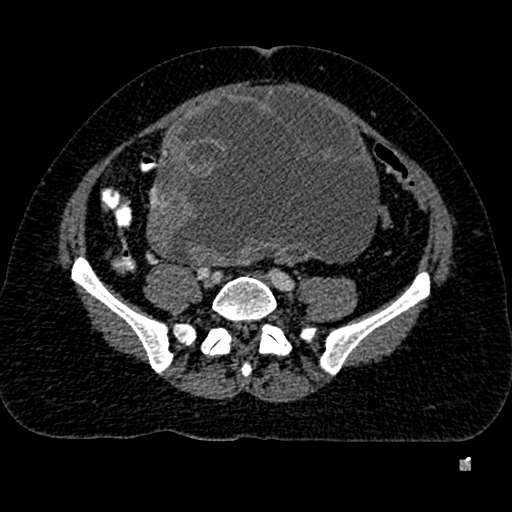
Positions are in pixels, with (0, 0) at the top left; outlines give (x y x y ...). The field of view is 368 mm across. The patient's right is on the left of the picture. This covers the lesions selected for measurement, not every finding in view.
Uterus with the tumor inside it: 17.1 × 13.3 cm; outline (254 86 288 88 310 96 331 107 349 120 357 130 375 169 379 204 376 223 368 244 355 258 341 264 293 251 271 253 248 262 229 265 191 264 172 260 158 254 149 243 147 221 150 210 150 193 161 148 169 127 182 114 214 95).
The tumor in the uterus proved to be endometrial carcinoma, endometrioid type.
Axial slice of a contrast-enhanced CT (venous phase), soft-tissue window.